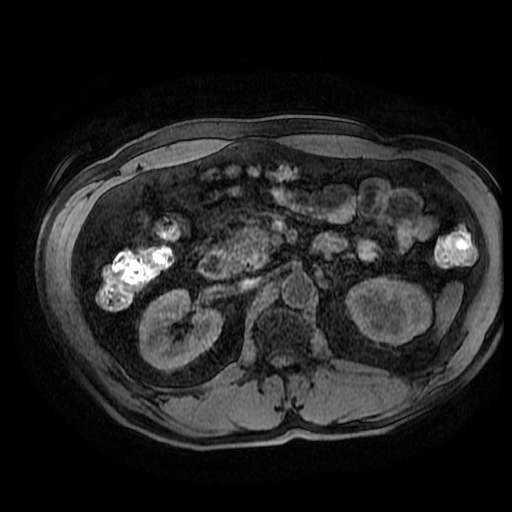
Picture 1: Fat-suppressed T1-weighted MRI, axial slice.
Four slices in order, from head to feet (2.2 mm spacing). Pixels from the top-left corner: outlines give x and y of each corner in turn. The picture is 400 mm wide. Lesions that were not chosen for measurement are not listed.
FINDINGS: The picture shows a tumor in the head of the pancreas, 28 × 19 mm; <outline>251 225 261 229 262 238 257 245 238 251 231 249 231 235 237 228</outline>.
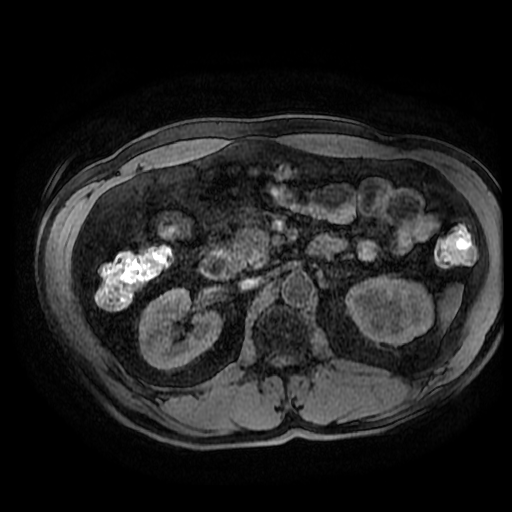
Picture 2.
FINDINGS: Edge of the tumor in the head of the pancreas: 26 mm in long axis; <outline>250 227 259 230 263 233 263 238 259 243 246 249 236 249 232 245 233 236 239 228</outline>.
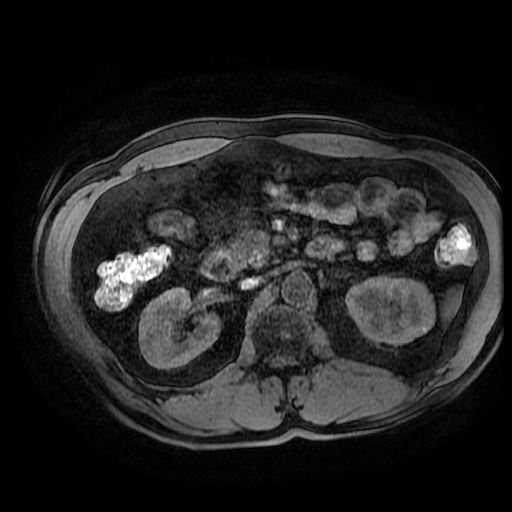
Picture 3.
FINDINGS: Outer part of the tumor in the head of the pancreas: 23 × 17 mm; <outline>243 229 258 229 261 231 262 237 257 245 247 250 241 250 236 247 235 240 237 234</outline>.
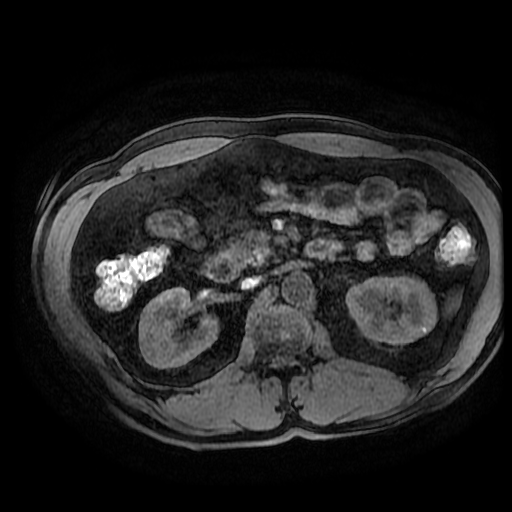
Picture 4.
FINDINGS: The picture shows the edge of the tumor in the head of the pancreas, 17 mm in long axis; <outline>248 230 256 230 260 237 258 243 249 247 242 245 241 236 242 232</outline>.
IMPRESSION: The tumor in the head of the pancreas proved to be ductal adenocarcinoma of the pancreas.